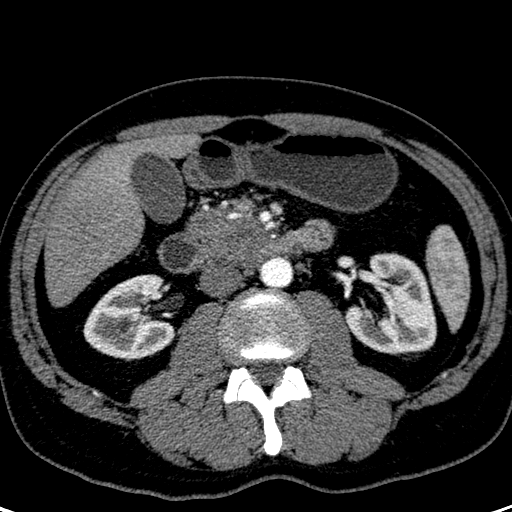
Arterial-phase CT, axial slice, soft-tissue window (W 300, L 70), mean of 5 thin slices.
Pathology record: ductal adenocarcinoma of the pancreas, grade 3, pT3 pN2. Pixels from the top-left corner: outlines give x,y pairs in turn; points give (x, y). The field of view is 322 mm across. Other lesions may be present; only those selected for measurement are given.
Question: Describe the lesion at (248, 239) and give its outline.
Answer: Pancreatic head mass, 51 × 31 mm, averaging 50 HU; outline (210,208,233,219,258,221,267,235,266,249,260,258,247,265,237,266,221,261,193,241,190,234,192,216,201,209).